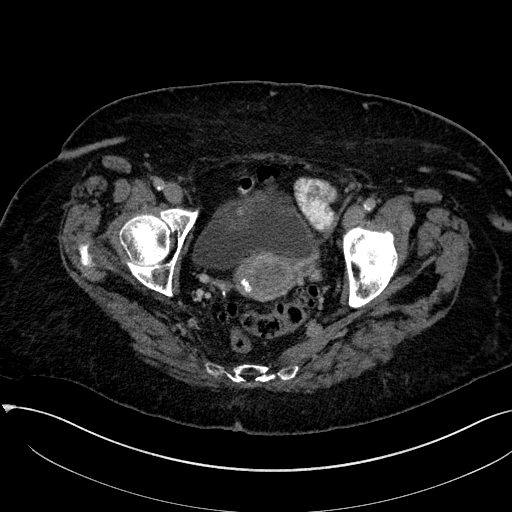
Contrast-enhanced CT, axial slice, soft-tissue window (W 400, L 90).
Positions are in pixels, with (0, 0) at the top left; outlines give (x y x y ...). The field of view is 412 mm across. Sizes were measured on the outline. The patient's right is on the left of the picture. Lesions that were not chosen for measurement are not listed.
[{"finding": "uterus (wall and tumor together)", "details": "5.1 × 3.9 cm, about 75 HU", "outline": "(260 253 274 253 286 258 296 271 295 285 279 297 267 301 246 297 235 285 235 272 240 263)"}]
Pathology of the tumor in the uterus: endometrioid adenocarcinoma of the endometrium.